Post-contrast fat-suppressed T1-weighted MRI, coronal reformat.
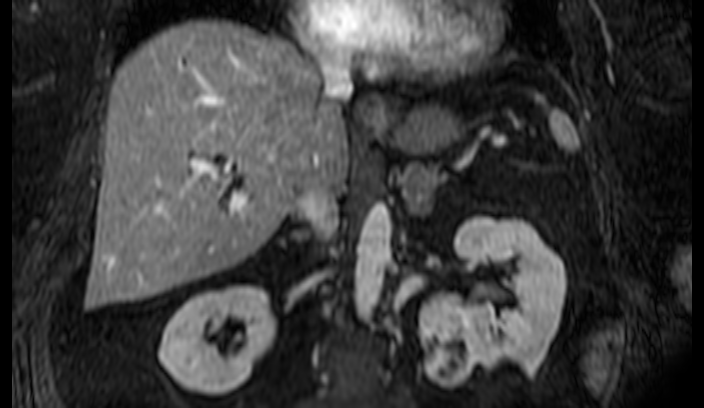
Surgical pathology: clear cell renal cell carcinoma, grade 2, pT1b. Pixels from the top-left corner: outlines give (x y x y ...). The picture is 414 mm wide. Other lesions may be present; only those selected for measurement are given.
- Left adrenal lesion: 31 × 22 mm; outline (411 161 425 163 432 175 438 177 431 208 428 211 421 210 419 202 409 200 401 182 404 166)
- Mass in the left kidney: 57 × 31 mm; outline (431 293 456 293 467 301 464 314 471 332 468 340 476 356 470 374 454 387 438 386 430 381 425 370 418 333 421 327 417 317)